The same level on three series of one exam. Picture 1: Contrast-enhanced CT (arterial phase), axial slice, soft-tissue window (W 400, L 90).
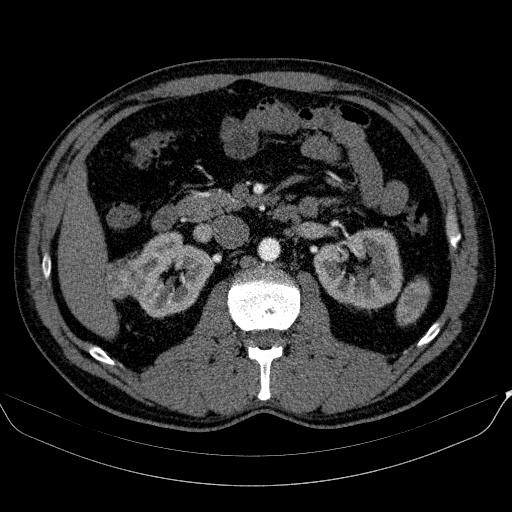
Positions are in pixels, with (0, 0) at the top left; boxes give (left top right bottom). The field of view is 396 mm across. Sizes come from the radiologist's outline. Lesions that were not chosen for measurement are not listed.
Measured lesion: A tumor in the right kidney is seen (32 mm in long axis, averaging 70 HU); box (104 259 140 298).
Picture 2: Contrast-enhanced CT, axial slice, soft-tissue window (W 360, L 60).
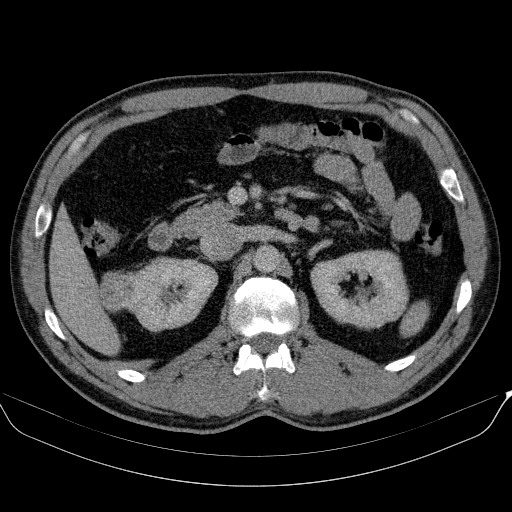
Tumor in the right kidney: 35 × 34 mm, averaging 60 HU; box (99 271 135 311).
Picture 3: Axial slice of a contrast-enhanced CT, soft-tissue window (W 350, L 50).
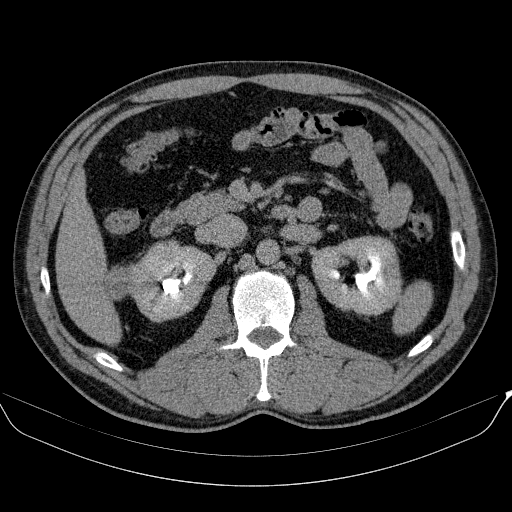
Tumor in the right kidney: 30 × 24 mm, mean 35 HU; box (103 263 134 299).
The tumor in the right kidney measures 70 HU on picture 1 (arterial phase), 60 HU on picture 2 and 35 HU on picture 3.
Pathology of the tumor in the right kidney: renal cell carcinoma of the clear cell type.